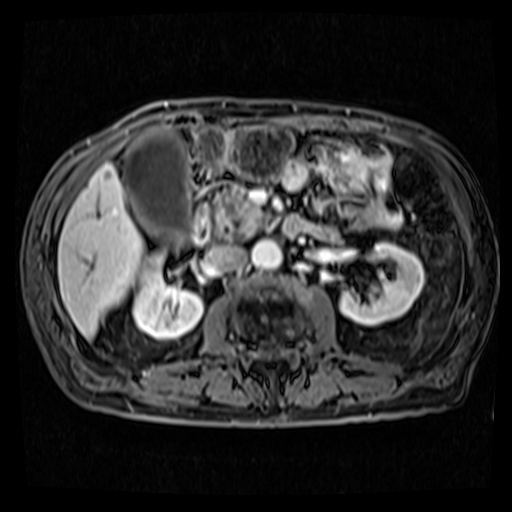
Picture 1: Axial slice of a post-contrast fat-suppressed T1-weighted MRI.
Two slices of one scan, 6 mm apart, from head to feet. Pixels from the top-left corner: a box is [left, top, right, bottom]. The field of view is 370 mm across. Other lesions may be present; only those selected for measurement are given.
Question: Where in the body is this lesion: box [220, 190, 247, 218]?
Answer: Outer part of the mass in the pancreas, 2.2 cm in long axis.
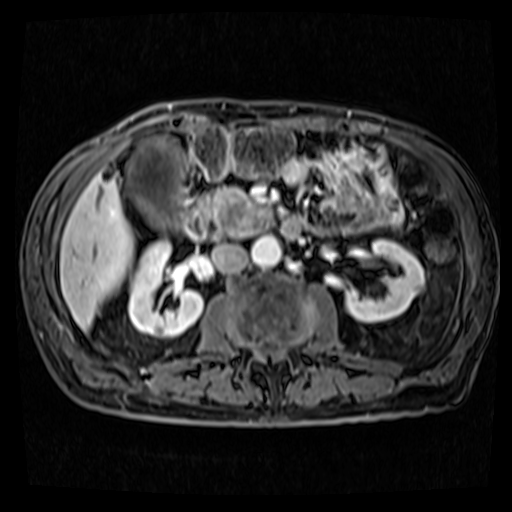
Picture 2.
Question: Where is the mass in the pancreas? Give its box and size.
Answer: Box [213, 186, 272, 238], 4.7 cm in long axis.